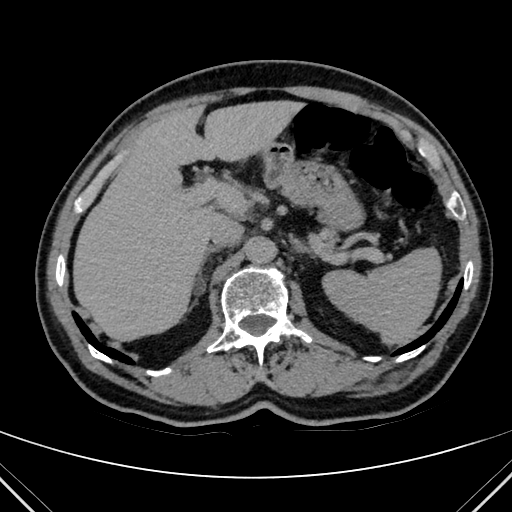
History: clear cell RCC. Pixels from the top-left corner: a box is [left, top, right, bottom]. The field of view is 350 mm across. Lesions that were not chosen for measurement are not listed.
Right adrenal lesion: 14 × 9 mm; box [192, 276, 205, 296].
Axial slice of a contrast-enhanced CT (delayed phase), soft-tissue window.